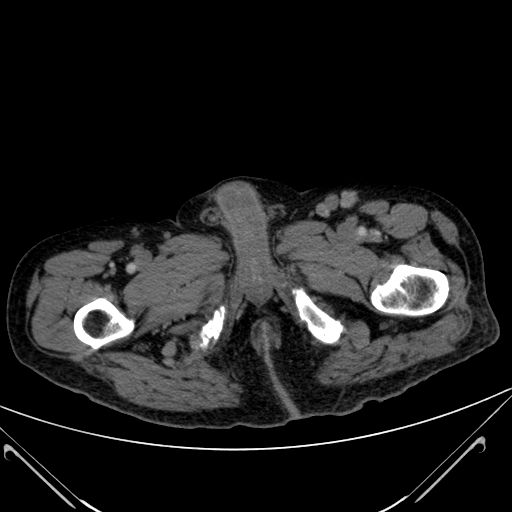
Picture 1: Axial slice of a contrast-enhanced CT, soft-tissue window (W 400, L 90).
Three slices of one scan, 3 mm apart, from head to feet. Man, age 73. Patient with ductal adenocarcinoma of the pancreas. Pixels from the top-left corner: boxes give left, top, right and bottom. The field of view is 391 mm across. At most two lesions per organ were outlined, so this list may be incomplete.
FINDINGS: An inguinal lymph node is seen (17 × 13 mm, about 80 HU); <box>340 190 357 208</box>.
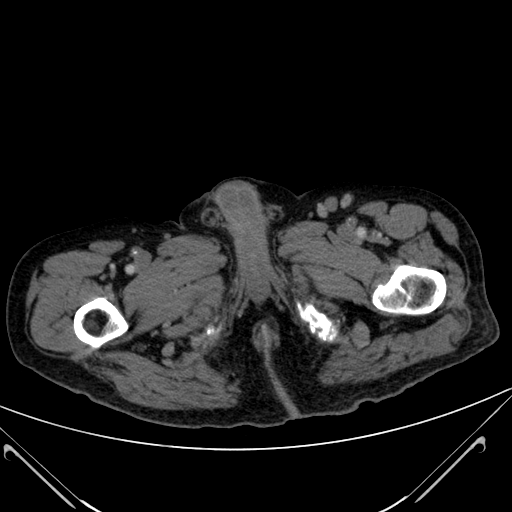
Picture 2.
FINDINGS: Edge of the inguinal lymph node: 12 × 9 mm; <box>340 193 352 207</box>.
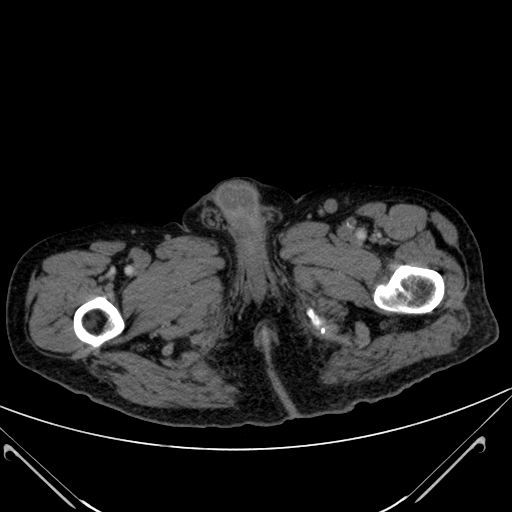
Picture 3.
FINDINGS: Edge of the inguinal lymph node: 4 mm in short axis; <box>344 197 348 203</box>.